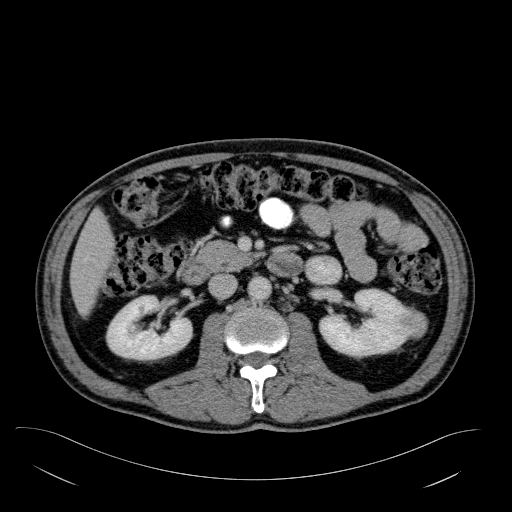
Picture 1: CT, axial slice, soft-tissue window (W 360, L 60). 424 mm wide.
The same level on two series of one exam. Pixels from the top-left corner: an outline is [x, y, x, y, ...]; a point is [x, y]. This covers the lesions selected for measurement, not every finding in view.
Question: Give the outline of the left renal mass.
Answer: Outline [407, 310, 419, 311, 423, 313, 426, 317, 427, 328, 424, 334, 419, 338, 408, 335, 396, 327, 393, 322, 393, 316], 3.0 cm in long axis, mean 90 HU.
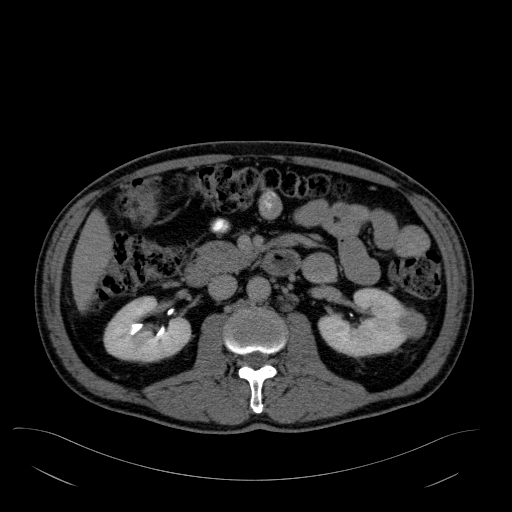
Picture 2: Axial slice of a delayed-phase CT, soft-tissue window (W 450, L 110). 423 mm wide.
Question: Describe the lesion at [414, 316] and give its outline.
Answer: Left renal mass, 2.8 × 2.2 cm, averaging 75 HU; outline [412, 308, 425, 317, 426, 321, 426, 330, 421, 337, 410, 338, 405, 336, 399, 328, 398, 316, 402, 309].
Mean attenuation of the left renal mass: 90 HU on picture 1 and 75 HU on picture 2 (delayed phase).
The left renal mass proved to be clear cell renal cell carcinoma.